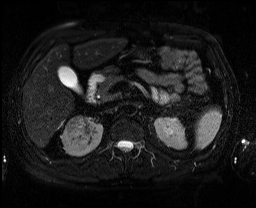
Axial slice of a fat-suppressed T2-weighted MRI.
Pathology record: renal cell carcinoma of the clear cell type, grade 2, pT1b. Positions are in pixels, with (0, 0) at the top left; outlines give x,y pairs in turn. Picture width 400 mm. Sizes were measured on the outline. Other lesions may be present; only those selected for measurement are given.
- Tumor in the right kidney: 54 × 52 mm; outline (77,115,88,116,95,123,97,128,95,140,89,145,83,147,76,147,70,145,66,140,64,134,64,128,69,119)